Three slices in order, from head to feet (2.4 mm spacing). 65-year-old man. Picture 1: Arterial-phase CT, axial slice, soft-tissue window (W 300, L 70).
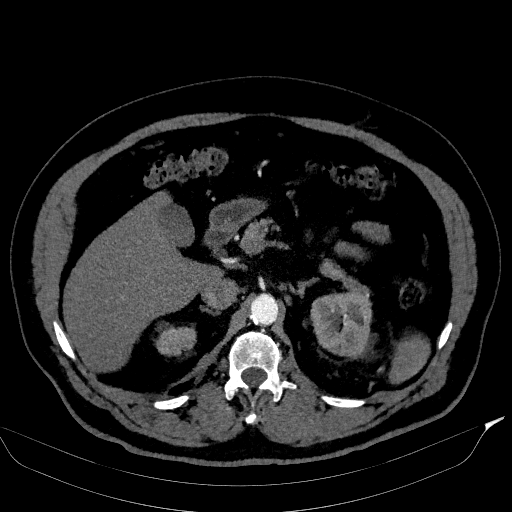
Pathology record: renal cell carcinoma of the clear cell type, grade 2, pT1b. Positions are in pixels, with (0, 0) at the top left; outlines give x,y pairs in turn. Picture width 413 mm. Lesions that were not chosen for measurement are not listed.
- Outer part of the left renal mass: 24 mm in long axis; outline (370,333,376,333,378,336,373,347,374,356,371,360,363,359,361,357,361,351,367,336)
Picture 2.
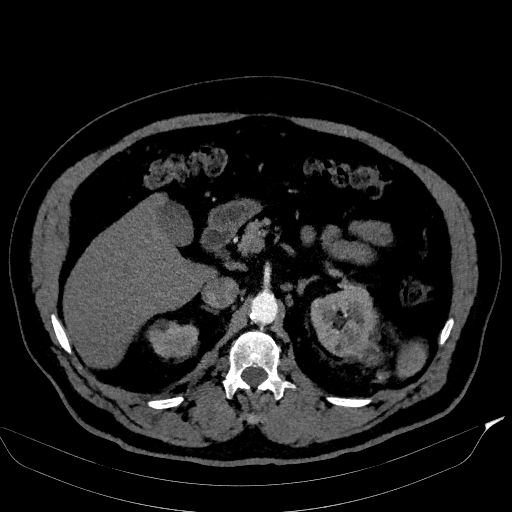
- Edge of the left renal mass: 36 × 22 mm; outline (374,323,378,325,380,331,380,338,378,344,384,354,384,360,380,365,368,366,360,362,358,347,367,331)
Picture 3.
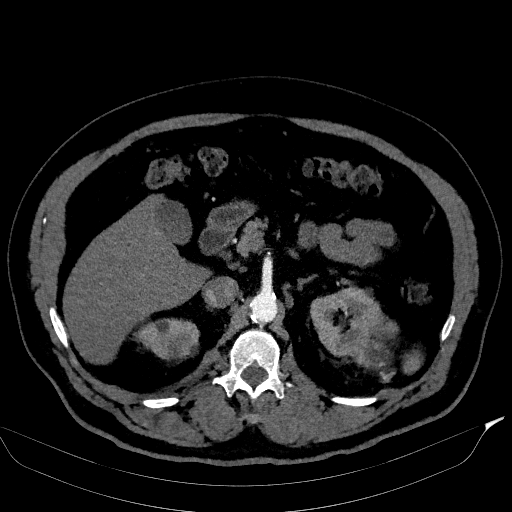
- Left renal mass: 47 × 35 mm; outline (373,313,381,313,391,318,398,327,398,334,390,345,390,364,380,370,358,365,353,359,353,350,360,329,367,317)